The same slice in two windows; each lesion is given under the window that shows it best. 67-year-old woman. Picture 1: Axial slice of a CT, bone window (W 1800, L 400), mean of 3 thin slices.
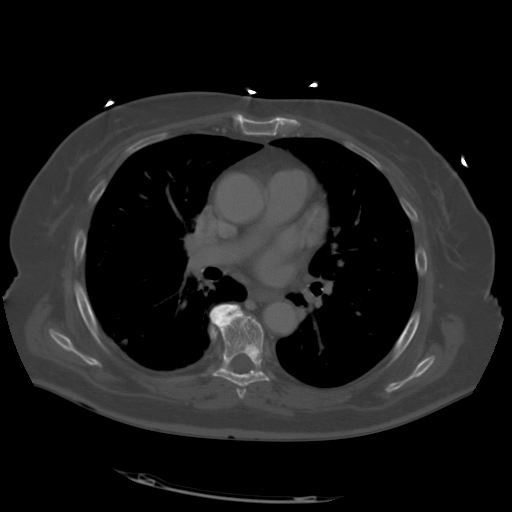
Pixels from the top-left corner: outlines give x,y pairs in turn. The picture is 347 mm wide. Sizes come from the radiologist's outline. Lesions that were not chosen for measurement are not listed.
- Lesion in the spine: 12 × 11 mm; outline (252,343,254,343,260,351,253,360,244,350,248,344)
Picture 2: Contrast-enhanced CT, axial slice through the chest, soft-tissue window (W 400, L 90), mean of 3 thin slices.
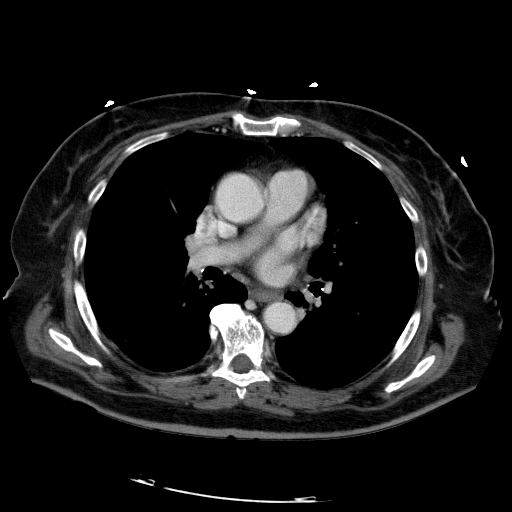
- Outer part of the mediastinal lymph node: 15 × 6 mm; outline (238,272,249,277,252,282,251,285,244,284,233,277,233,273)